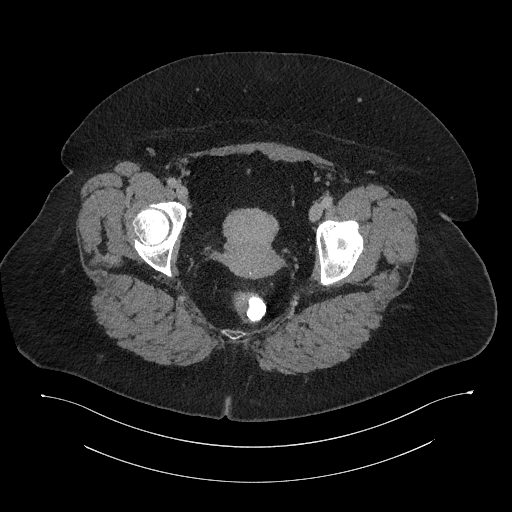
Axial slice of a contrast-enhanced CT (venous phase), soft-tissue window.
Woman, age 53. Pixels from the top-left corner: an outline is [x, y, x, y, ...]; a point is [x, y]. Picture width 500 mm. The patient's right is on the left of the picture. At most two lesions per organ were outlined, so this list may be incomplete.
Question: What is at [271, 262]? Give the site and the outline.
Answer: Tumor-bearing uterus, 7.3 cm in long axis; outline [258, 208, 275, 216, 278, 221, 278, 230, 271, 242, 271, 248, 282, 259, 283, 264, 281, 268, 263, 277, 242, 276, 219, 261, 227, 245, 223, 233, 224, 221, 229, 214, 239, 209].
Tissue diagnosis of the tumor in the uterus: endometrioid adenocarcinoma of the endometrium.